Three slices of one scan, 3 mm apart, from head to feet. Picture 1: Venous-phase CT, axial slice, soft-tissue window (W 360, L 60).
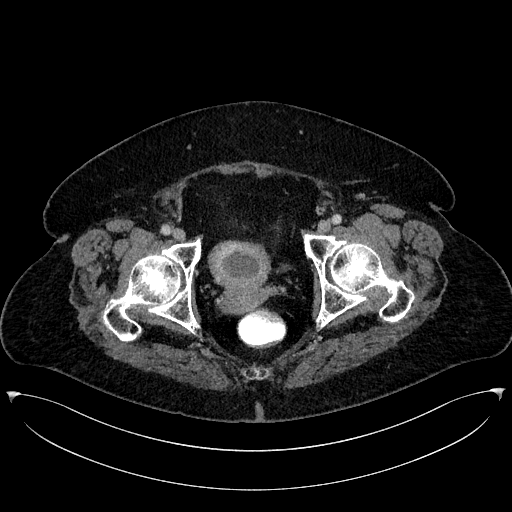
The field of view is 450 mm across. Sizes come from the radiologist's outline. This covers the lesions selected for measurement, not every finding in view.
FINDINGS: The tumor-bearing uterus is seen (6.9 × 6.2 cm, averaging 60 HU).
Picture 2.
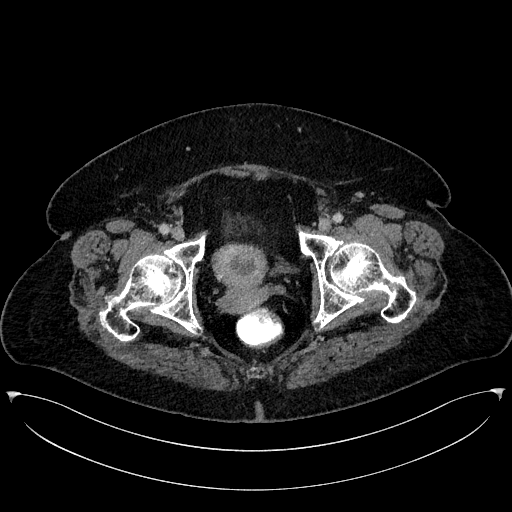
FINDINGS: The tumor-bearing uterus is seen (6.4 × 4.8 cm, averaging 65 HU).
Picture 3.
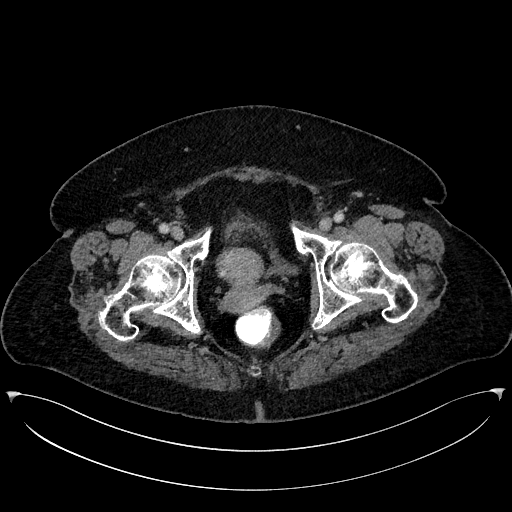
FINDINGS: Tumor-bearing uterus: 6.0 × 5.6 cm, averaging 60 HU.
IMPRESSION: Pathology of the tumor in the uterus: endometrial carcinoma, endometrioid type.